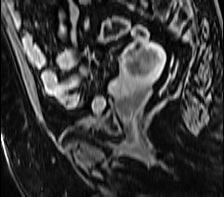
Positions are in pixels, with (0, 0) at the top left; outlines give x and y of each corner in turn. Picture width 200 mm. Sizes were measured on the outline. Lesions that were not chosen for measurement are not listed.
- Tumor-bearing uterus: 6.3 × 4.0 cm; <outline>138 38 147 38 160 45 165 59 161 73 153 81 153 84 147 86 124 84 124 88 131 91 122 92 122 95 109 93 108 85 119 75 120 56 128 45</outline>
Pathology of the tumor in the uterus: endometrial carcinoma, endometrioid type.
Sagittal reformat of a post-contrast fat-suppressed T1-weighted MRI.